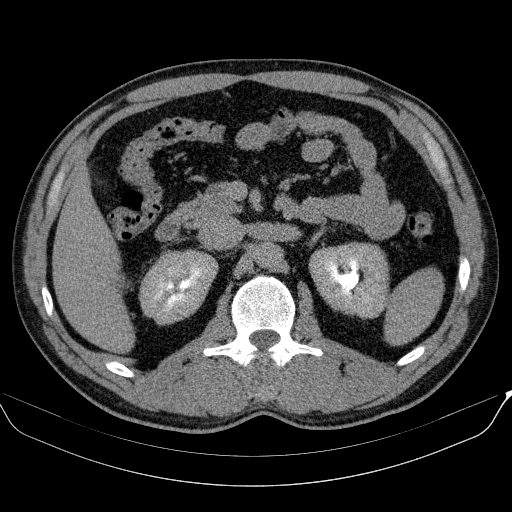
Picture 1: Axial slice of a contrast-enhanced CT, soft-tissue window (W 350, L 50).
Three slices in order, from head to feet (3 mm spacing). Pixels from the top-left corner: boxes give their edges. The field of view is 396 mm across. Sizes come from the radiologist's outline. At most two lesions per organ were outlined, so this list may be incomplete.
FINDINGS: Outer part of the tumor in the right kidney: 1.5 cm in long axis; box (left=116, top=274, right=130, bottom=293).
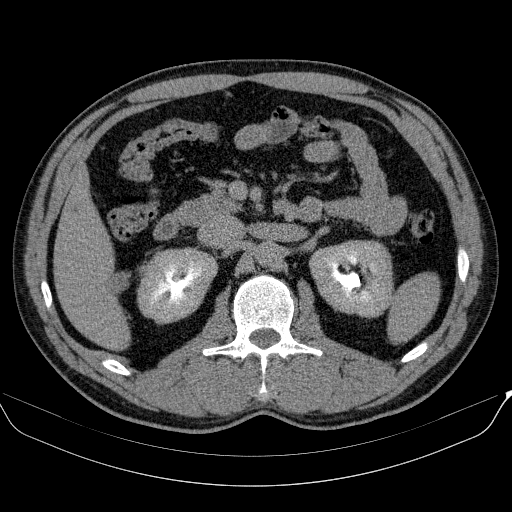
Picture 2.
FINDINGS: The picture shows the edge of the tumor in the right kidney, 2.1 × 1.5 cm; box (left=109, top=271, right=131, bottom=295).
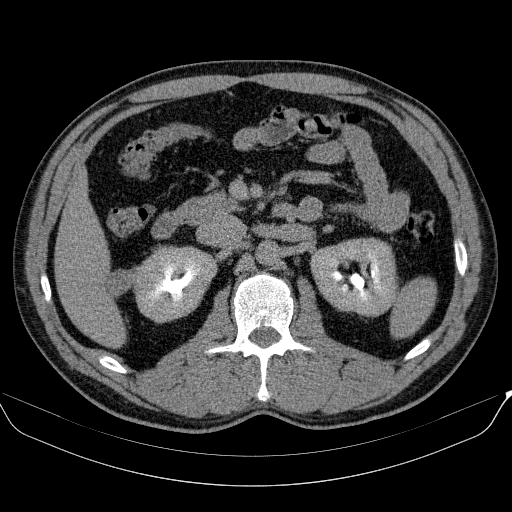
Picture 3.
FINDINGS: The picture shows a tumor in the right kidney, 2.7 cm in long axis, about 35 HU; box (left=105, top=267, right=133, bottom=297).
IMPRESSION: Pathology of the tumor in the right kidney: renal cell carcinoma of the clear cell type.